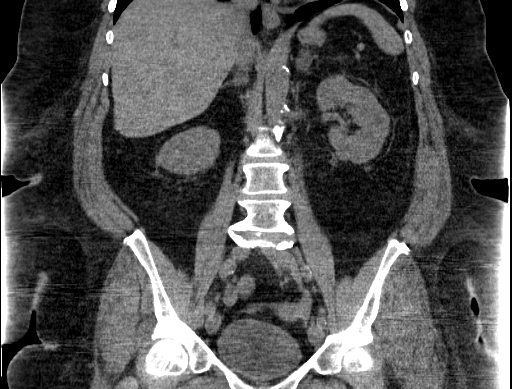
CT, coronal reformat, soft-tissue window.
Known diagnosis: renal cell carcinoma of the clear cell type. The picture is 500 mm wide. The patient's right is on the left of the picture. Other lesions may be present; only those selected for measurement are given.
- Left adrenal lesion: 18 × 15 mm